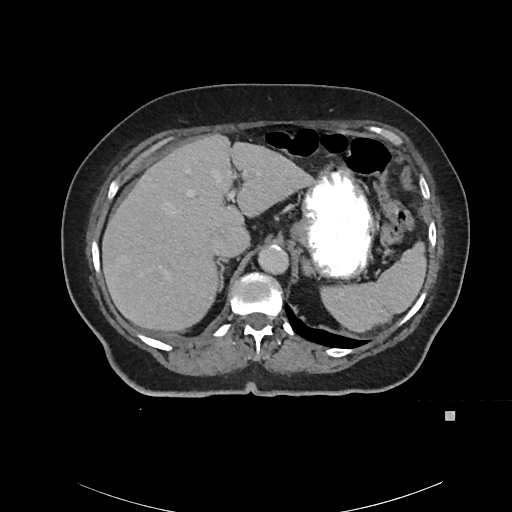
Picture 1: Venous-phase CT, axial slice, soft-tissue window (W 400, L 50), mean of 3 thin slices.
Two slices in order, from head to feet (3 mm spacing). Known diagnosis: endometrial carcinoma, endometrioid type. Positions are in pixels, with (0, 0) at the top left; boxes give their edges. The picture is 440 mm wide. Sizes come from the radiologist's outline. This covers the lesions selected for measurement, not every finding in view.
Selected for measurement: Outer part of the left adrenal mass: 19 × 9 mm; box (left=301, top=257, right=314, bottom=277).
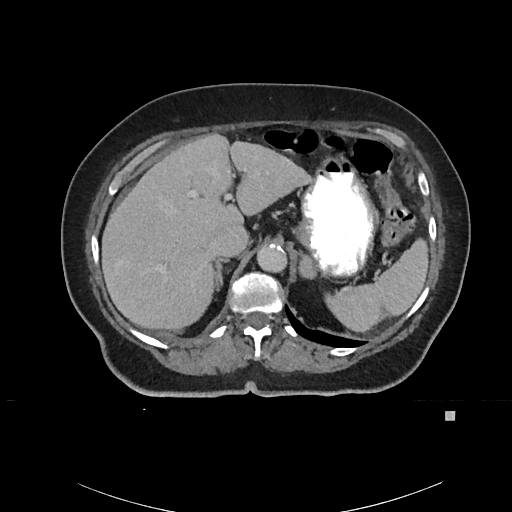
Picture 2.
The picture shows a left adrenal mass, 22 mm in long axis; box (left=298, top=255, right=317, bottom=279).